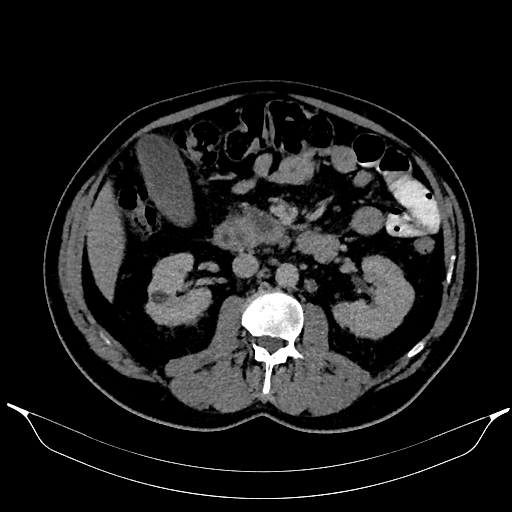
Picture 1: Axial slice of a contrast-enhanced CT, soft-tissue window, mean of 3 thin slices.
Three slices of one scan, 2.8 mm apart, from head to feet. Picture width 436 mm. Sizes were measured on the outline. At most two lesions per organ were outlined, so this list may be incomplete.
- Mass in the head of the pancreas: 27 mm in long axis
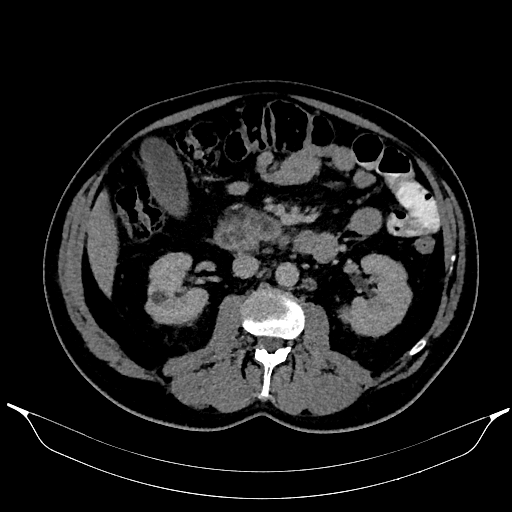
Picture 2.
- Mass in the head of the pancreas: 19 × 17 mm
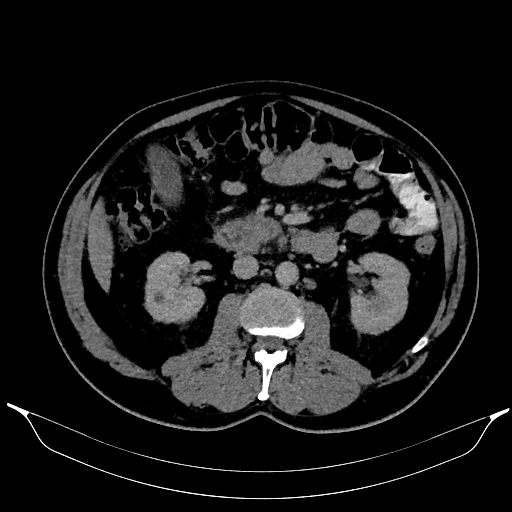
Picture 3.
- Edge of the mass in the head of the pancreas: 10 mm in long axis
Pathology of the mass in the head of the pancreas: ductal adenocarcinoma of the pancreas.